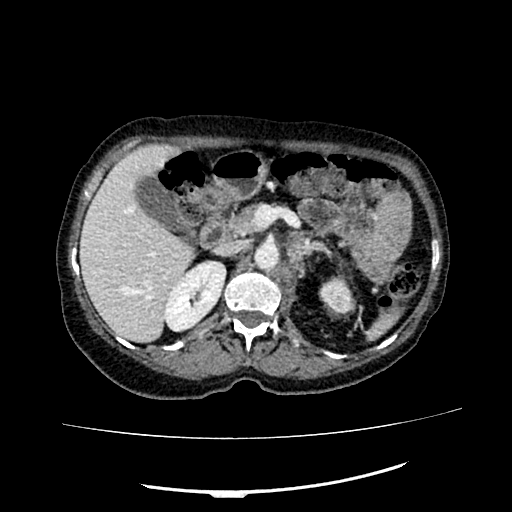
TECHNIQUE: Axial slice of a contrast-enhanced CT, soft-tissue window (W 360, L 60).
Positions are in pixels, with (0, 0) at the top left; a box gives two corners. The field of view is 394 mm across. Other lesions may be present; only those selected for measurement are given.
FINDINGS: The edge of the mass in the retroperitoneum is seen (23 × 19 mm); box x1=269 y1=264 x2=297 y2=287.